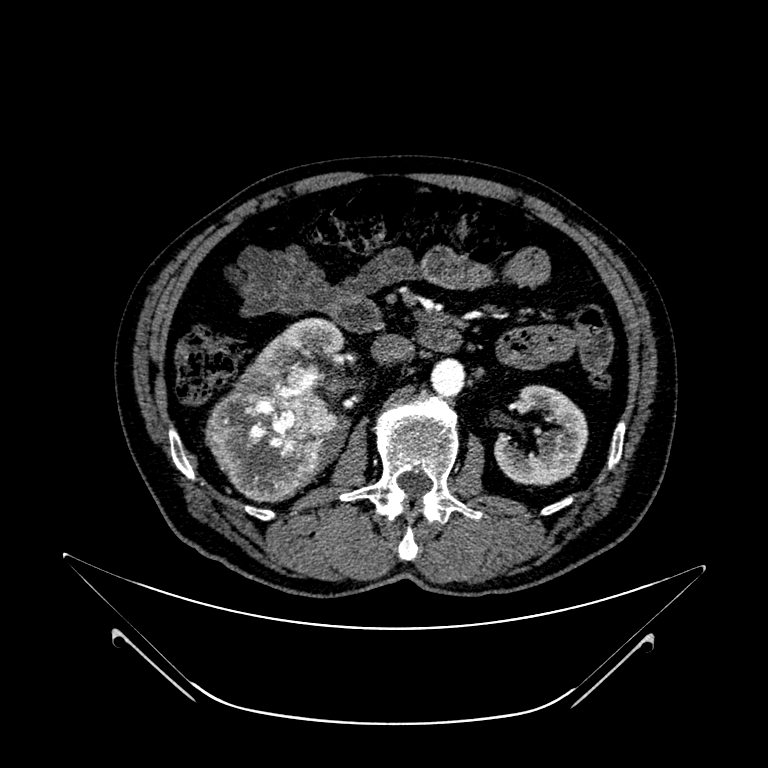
Picture 1: Arterial-phase CT, axial slice, soft-tissue window (W 300, L 70).
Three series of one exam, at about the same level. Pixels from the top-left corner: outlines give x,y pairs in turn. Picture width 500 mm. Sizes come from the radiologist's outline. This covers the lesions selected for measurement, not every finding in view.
Outlined region in the right kidney: 10.0 × 9.0 cm, about 85 HU; outline (268,350,287,350,321,371,322,378,319,392,331,411,348,417,350,427,337,456,310,483,294,495,280,500,257,500,243,495,224,475,208,444,206,427,216,403,231,390,260,354). Mass in the left kidney: 2.4 × 1.9 cm, mean 55 HU; outline (555,429,563,433,566,442,565,452,563,456,557,460,551,462,544,463,539,461,537,457,537,442,538,438,542,434,549,430).
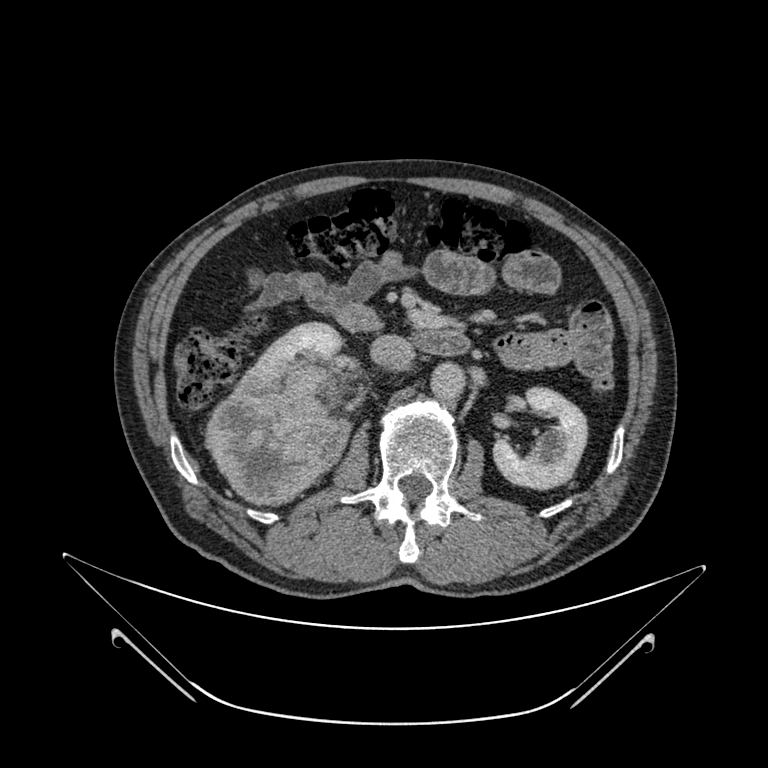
Picture 2: Axial slice of a venous-phase CT, soft-tissue window (W 400, L 50).
The picture shows the outlined region in the right kidney, 10.1 cm in long axis, about 70 HU; outline (297,362,330,371,335,376,337,384,335,413,348,429,347,443,335,463,300,493,282,503,267,506,242,498,223,476,210,449,208,426,213,412,229,397,244,372,258,364). Left renal lesion: 2.5 × 2.2 cm, averaging 40 HU; outline (552,428,557,428,566,433,570,440,570,446,563,461,557,464,550,465,540,462,537,458,536,441,538,436,544,431).
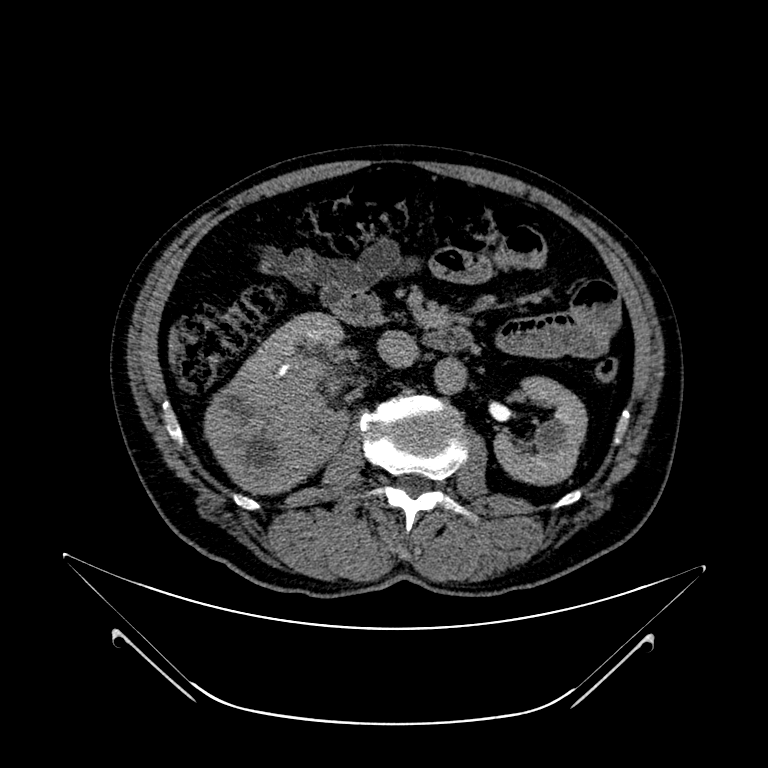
Picture 3: Axial slice of a contrast-enhanced CT (delayed phase), soft-tissue window (W 300, L 70), mean of 3 thin slices.
The outlined region in the right kidney is seen (9.6 × 8.4 cm, averaging 55 HU); outline (280,357,314,360,323,368,322,388,327,403,343,410,348,416,348,428,341,444,324,464,284,491,260,494,242,488,222,468,211,447,205,424,208,405,237,373,252,364). A left renal lesion is seen (2.6 × 2.2 cm, averaging 35 HU); outline (550,420,559,420,569,429,569,441,562,454,554,458,547,458,538,452,535,446,535,437,539,428,545,422).
Mean attenuation of the outlined region in the right kidney: 85 HU on picture 1 (arterial phase), 70 HU on picture 2 (venous phase) and 55 HU on picture 3 (delayed phase).